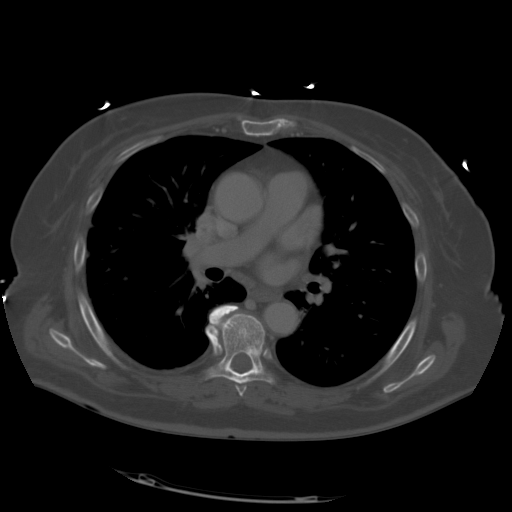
Picture 1: Axial slice of a CT, bone window, mean of 3 thin slices.
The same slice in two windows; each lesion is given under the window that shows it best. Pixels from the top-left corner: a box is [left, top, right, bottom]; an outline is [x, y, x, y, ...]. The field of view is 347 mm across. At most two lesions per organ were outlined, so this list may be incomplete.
Measured lesion:
- Spinal lesion: 9 × 6 mm; box [247, 346, 259, 357]
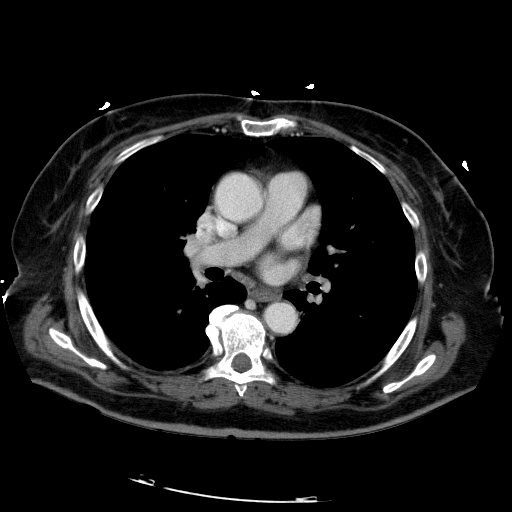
Picture 2: Contrast-enhanced CT, axial slice through the chest, soft-tissue window (W 400, L 90), mean of 3 thin slices.
- Mediastinal lymph node: 18 × 7 mm; outline [238, 271, 251, 277, 254, 281, 254, 286, 250, 288, 246, 287, 233, 277, 232, 272]